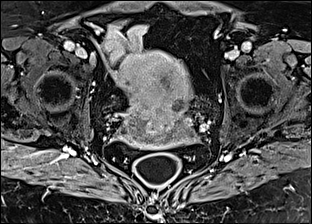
Picture 1: Post-contrast fat-suppressed T1-weighted MRI, axial slice.
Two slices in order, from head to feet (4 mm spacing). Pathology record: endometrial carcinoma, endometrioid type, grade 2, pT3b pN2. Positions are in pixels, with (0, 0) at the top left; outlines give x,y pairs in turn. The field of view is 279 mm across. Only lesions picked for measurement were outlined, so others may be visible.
[{"finding": "uterus with the tumor inside it", "details": "73 × 60 mm", "outline": "(160,51,185,65,193,90,184,113,174,123,156,125,139,116,133,108,119,78,120,66,128,55)"}]
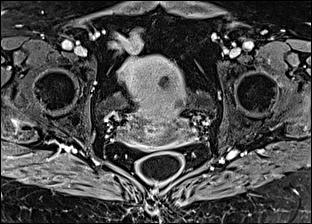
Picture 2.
[{"finding": "uterus with the tumor inside it", "details": "67 × 50 mm", "outline": "(160,55,180,70,186,100,171,122,154,122,138,111,124,79,123,72,129,60)"}]